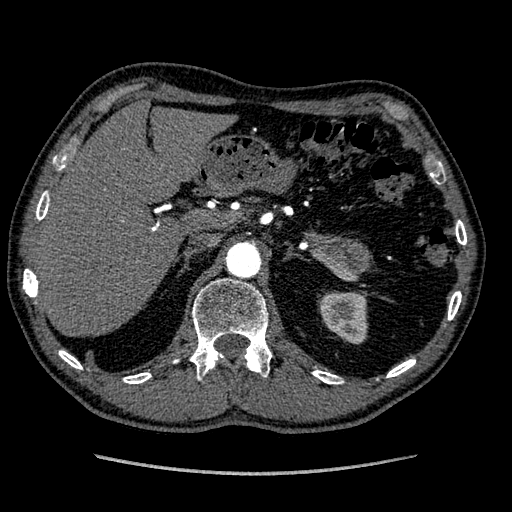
Picture 1: CT, axial slice, soft-tissue window (W 450, L 110). 360 mm wide.
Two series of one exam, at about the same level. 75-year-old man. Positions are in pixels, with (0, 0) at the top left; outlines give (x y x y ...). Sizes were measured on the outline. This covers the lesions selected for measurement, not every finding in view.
Outlined region in the pancreas: 51 × 20 mm, averaging 55 HU; outline (305 233 337 235 352 240 363 246 369 255 370 263 368 268 362 273 351 272 310 244 305 237).
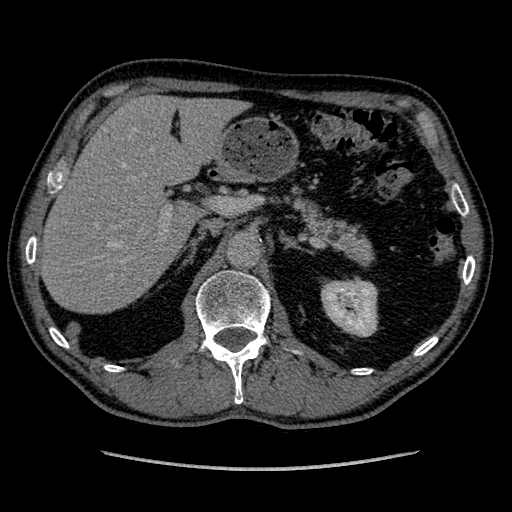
Picture 2: CT, axial slice, soft-tissue window (W 450, L 110). 357 mm wide.
Outlined region in the pancreas: 69 × 20 mm, about 75 HU; outline (303 197 317 204 330 217 357 227 375 249 374 262 370 265 359 263 319 238 306 225 295 201).
Mean attenuation of the outlined region in the pancreas: 55 HU on picture 1 and 75 HU on picture 2.